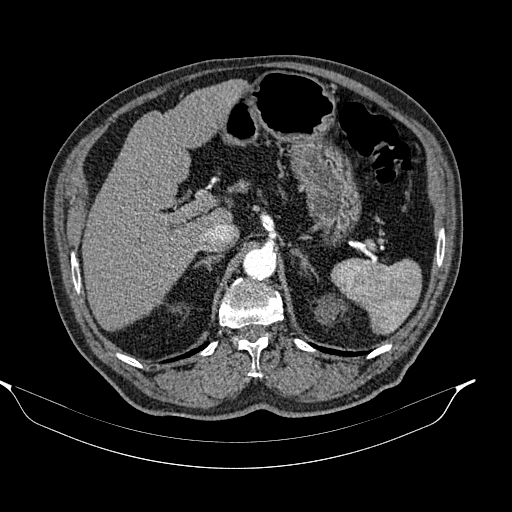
Picture 1: Contrast-enhanced CT (arterial phase), axial slice, soft-tissue window (W 400, L 40).
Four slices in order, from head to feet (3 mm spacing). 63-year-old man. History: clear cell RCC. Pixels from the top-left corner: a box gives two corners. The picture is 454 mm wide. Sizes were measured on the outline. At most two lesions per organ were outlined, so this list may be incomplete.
[{"finding": "outer part of the left adrenal lesion", "details": "1.2 × 0.7 cm", "box": "x1=290 y1=248 x2=302 y2=256"}]
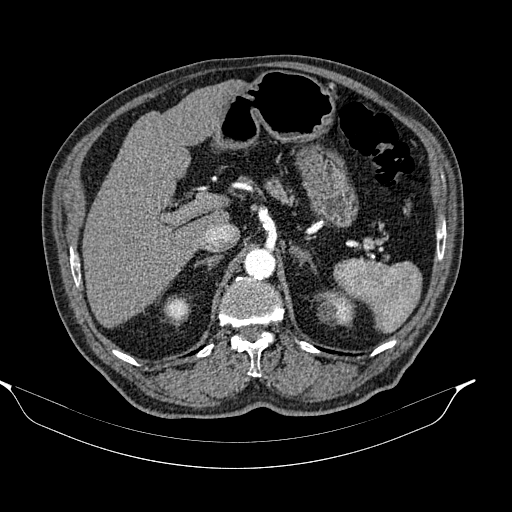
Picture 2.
[{"finding": "left adrenal lesion", "details": "1.5 × 1.0 cm, mean 30 HU", "box": "x1=289 y1=245 x2=304 y2=257"}]
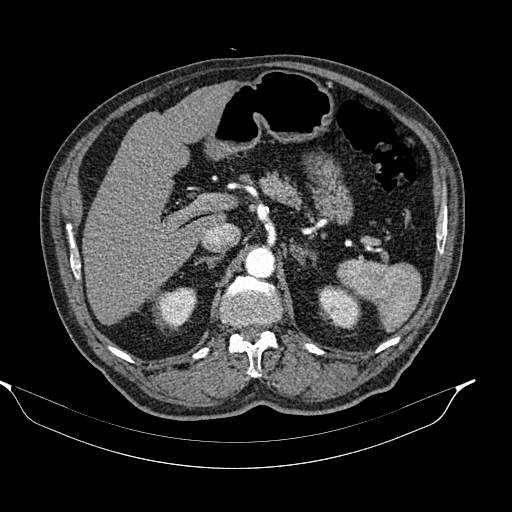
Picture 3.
[{"finding": "left adrenal lesion", "details": "1.8 × 1.2 cm, mean 20 HU", "box": "x1=289 y1=244 x2=306 y2=260"}]
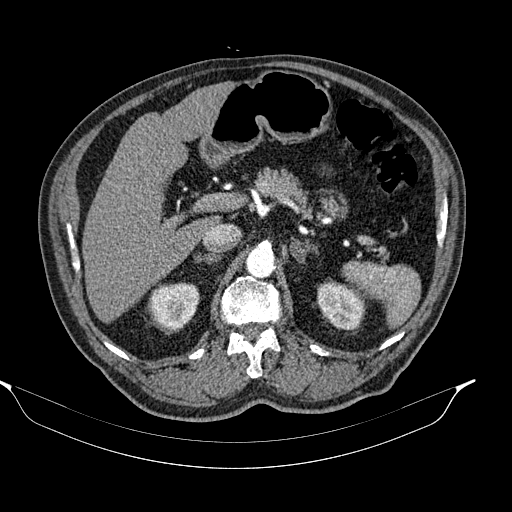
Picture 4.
[{"finding": "left adrenal lesion", "details": "2.1 × 1.5 cm, averaging 20 HU", "box": "x1=290 y1=240 x2=307 y2=261"}]